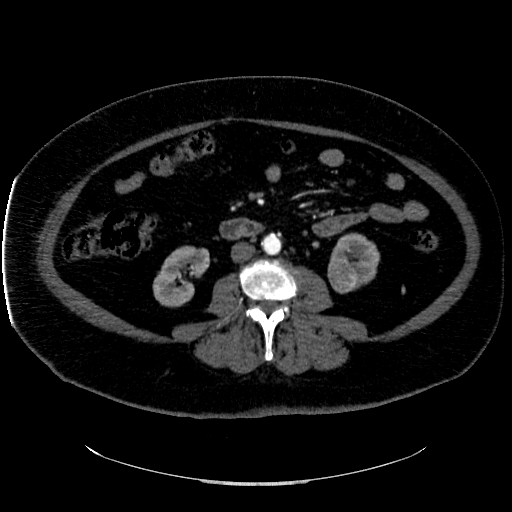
Picture 1: Contrast-enhanced CT (arterial phase), axial slice, soft-tissue window (W 400, L 90), mean of 3 thin slices.
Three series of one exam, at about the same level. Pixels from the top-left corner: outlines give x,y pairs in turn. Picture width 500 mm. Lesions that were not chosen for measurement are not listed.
[{"finding": "left renal mass", "details": "3.7 cm in long axis, about 75 HU", "outline": "(336,256,348,259,355,269,357,275,357,282,355,287,345,292,335,290,328,277,329,262,331,258)"}]
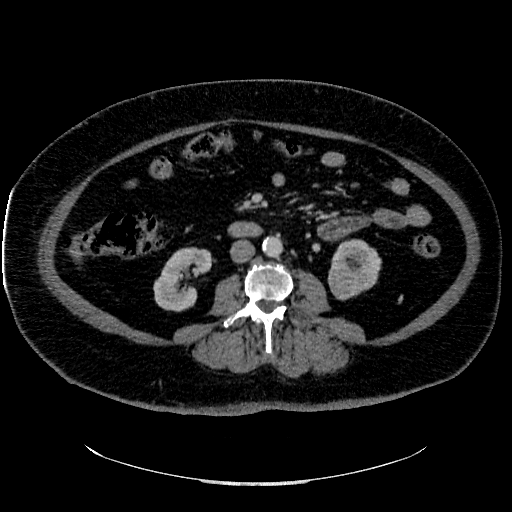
Picture 2: Contrast-enhanced CT (venous phase), axial slice, soft-tissue window (W 360, L 60).
[{"finding": "left renal mass", "details": "3.7 × 2.9 cm, averaging 65 HU", "outline": "(340,262,346,264,354,272,358,278,360,288,355,295,344,299,340,299,334,296,328,283,328,275,330,268,334,264)"}]
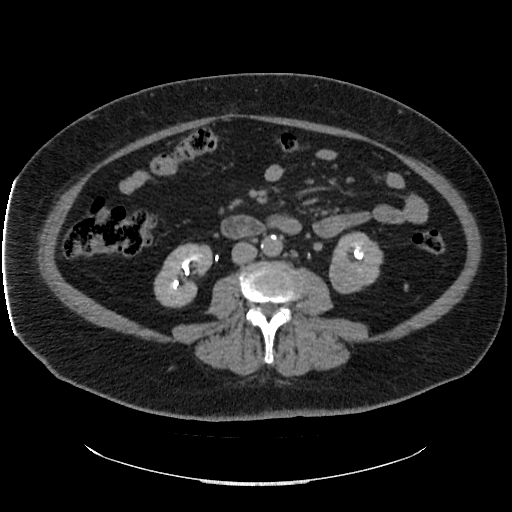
Picture 3: Axial slice of a delayed-phase CT, soft-tissue window (W 400, L 40), mean of 3 thin slices.
[{"finding": "left renal mass", "details": "3.9 × 3.3 cm, averaging 50 HU", "outline": "(344,258,349,260,365,272,367,281,363,287,351,292,341,292,333,287,330,277,330,269,332,263,338,259)"}]
The left renal mass measures 75 HU on picture 1 (arterial phase), 65 HU on picture 2 (venous phase) and 50 HU on picture 3 (delayed phase).
Tissue diagnosis of the left renal mass: clear cell renal cell carcinoma.